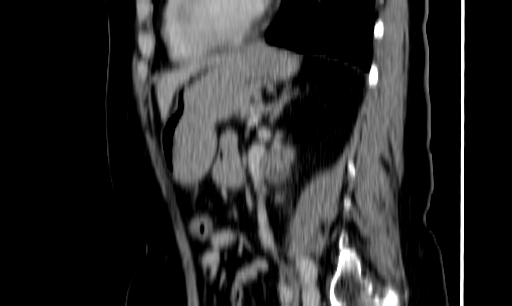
Contrast-enhanced CT, sagittal reformat, soft-tissue window (W 300, L 70).
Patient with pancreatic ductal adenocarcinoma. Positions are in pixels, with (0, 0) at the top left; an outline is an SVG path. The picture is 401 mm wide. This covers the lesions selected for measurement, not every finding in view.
The picture shows a para-aortic lymph node, 33 × 23 mm, about 55 HU; outline M287 145L291 146L294 155L288 175L278 183H273L264 178L260 169L262 158L276 149H282Z.